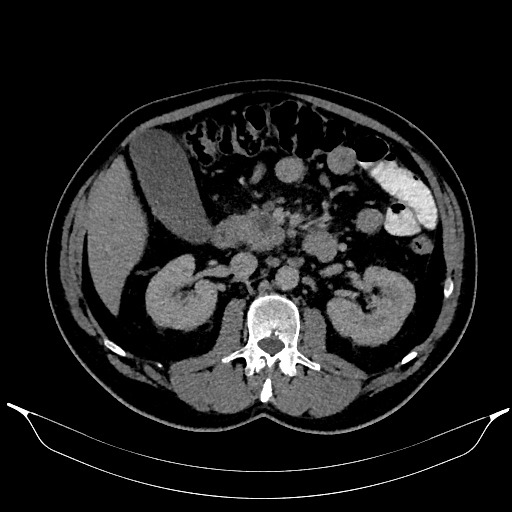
Contrast-enhanced CT, axial slice, soft-tissue window, mean of 3 thin slices.
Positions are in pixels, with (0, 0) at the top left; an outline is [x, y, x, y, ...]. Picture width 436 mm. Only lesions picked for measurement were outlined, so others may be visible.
- Mass in the head of the pancreas: 2.8 × 1.7 cm; outline [259, 209, 270, 213, 276, 218, 278, 222, 278, 227, 277, 230, 272, 232, 265, 232, 261, 231, 251, 222, 250, 219, 250, 213, 253, 210]
Tissue diagnosis of the mass in the head of the pancreas: pancreatic ductal adenocarcinoma.